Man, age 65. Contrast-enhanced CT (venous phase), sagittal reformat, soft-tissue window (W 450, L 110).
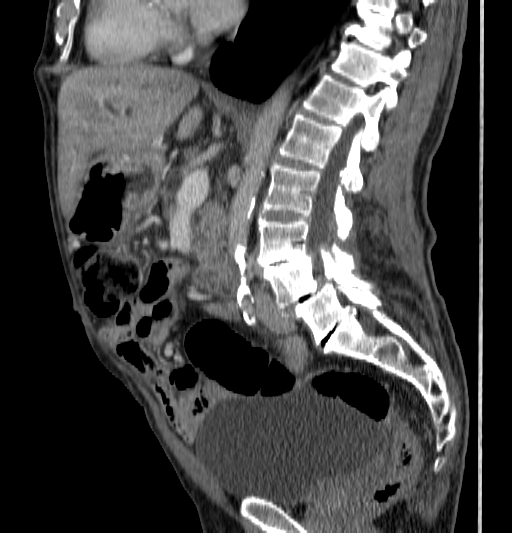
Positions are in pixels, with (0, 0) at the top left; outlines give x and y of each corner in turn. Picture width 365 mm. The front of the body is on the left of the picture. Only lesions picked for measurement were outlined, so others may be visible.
The picture shows a tumor in the head of the pancreas, 48 × 25 mm, about 90 HU; <outline>213 199 221 202 227 223 223 242 227 261 224 263 199 262 197 252 201 248 192 242 200 208</outline>.
Pathology of the tumor in the head of the pancreas: pancreatic ductal adenocarcinoma.